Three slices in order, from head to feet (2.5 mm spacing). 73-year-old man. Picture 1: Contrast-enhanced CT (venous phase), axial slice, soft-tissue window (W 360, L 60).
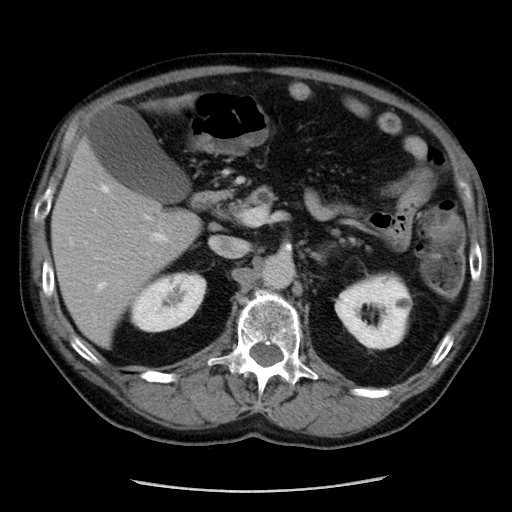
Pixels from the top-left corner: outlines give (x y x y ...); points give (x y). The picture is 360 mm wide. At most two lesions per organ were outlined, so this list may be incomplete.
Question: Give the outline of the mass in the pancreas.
Answer: Outline (239 204 246 204 247 206 246 208 231 218 220 218 213 213 213 210 218 208 229 208), 2.5 cm in long axis.
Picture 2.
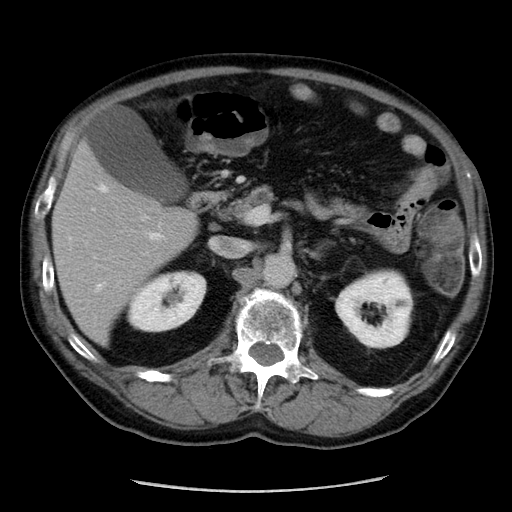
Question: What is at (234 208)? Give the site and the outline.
Answer: Mass in the pancreas, 2.5 × 1.0 cm; outline (247 202 250 205 249 209 243 216 233 220 220 219 217 215 220 210 238 203).
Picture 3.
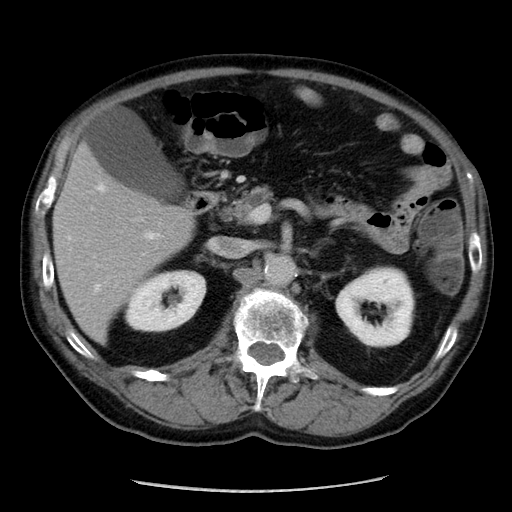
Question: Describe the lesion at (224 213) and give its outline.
Answer: Mass in the pancreas, 2.4 × 1.1 cm; outline (243 203 250 204 251 207 250 211 240 217 229 221 224 221 220 217 222 208 225 206 235 207).
Tissue diagnosis of the mass in the pancreas: pancreatic ductal adenocarcinoma.